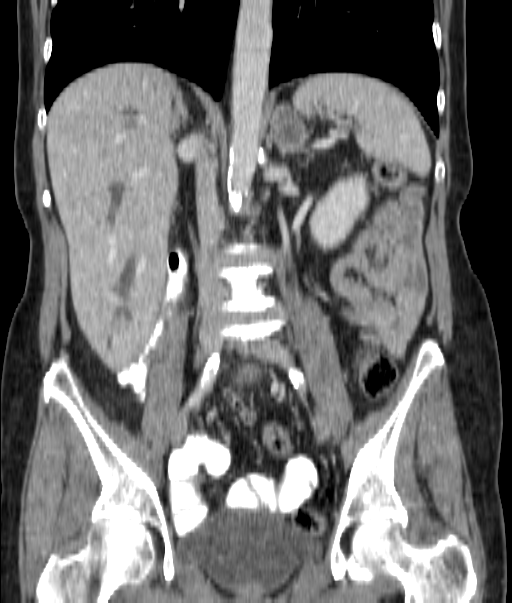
Coronal reformat of a CT, soft-tissue window (W 400, L 50).
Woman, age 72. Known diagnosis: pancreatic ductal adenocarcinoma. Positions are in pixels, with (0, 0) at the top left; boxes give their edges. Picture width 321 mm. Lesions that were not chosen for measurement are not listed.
Selected for measurement: Left adrenal mass: 2.9 × 2.1 cm, mean 45 HU; box (left=269, top=105, right=305, bottom=147).